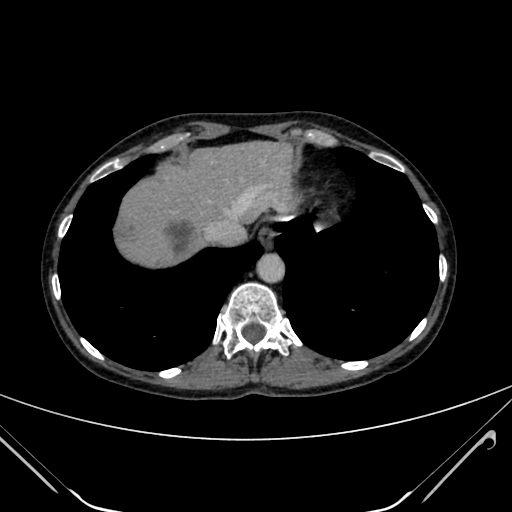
Axial slice of a contrast-enhanced CT, soft-tissue window (W 400, L 90).
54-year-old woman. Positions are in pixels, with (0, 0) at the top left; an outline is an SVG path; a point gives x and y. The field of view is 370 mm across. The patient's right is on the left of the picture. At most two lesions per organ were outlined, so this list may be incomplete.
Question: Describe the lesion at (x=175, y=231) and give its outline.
Answer: Hepatic mass, 29 × 24 mm, mean 45 HU; outline M178 217L188 219L194 225L196 230V241L192 249L187 255L182 256H177L170 252L166 243L164 235V231L167 223L170 220Z.